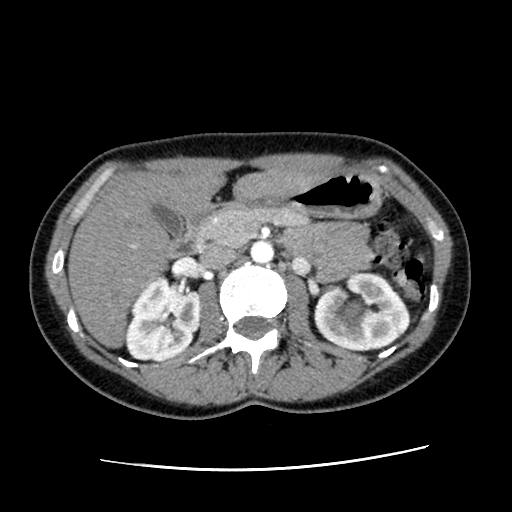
Picture 1: Axial slice of a contrast-enhanced CT, soft-tissue window (W 350, L 50).
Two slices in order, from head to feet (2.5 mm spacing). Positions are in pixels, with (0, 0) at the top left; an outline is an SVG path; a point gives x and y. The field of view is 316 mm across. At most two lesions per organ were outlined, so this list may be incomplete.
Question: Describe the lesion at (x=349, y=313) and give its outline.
Answer: Outer part of the tumor in the left kidney, 18 mm in long axis; outline M339 305H348L360 311L362 319L358 327L352 328L340 324L336 315V309Z.
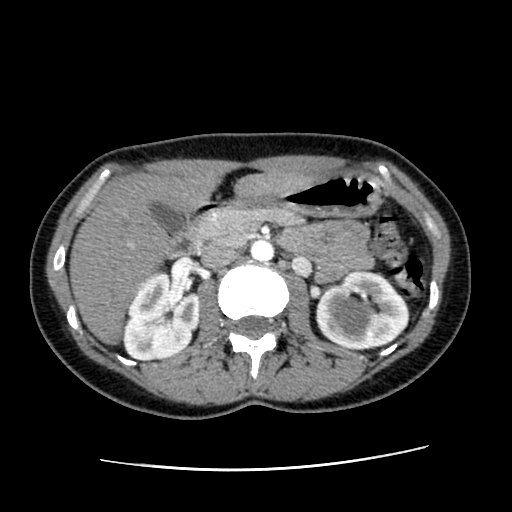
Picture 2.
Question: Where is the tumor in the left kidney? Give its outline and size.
Answer: Outline M343 293L368 305L372 312V320L366 334L353 336L339 330L329 312V302L332 295Z, 32 × 24 mm, averaging 45 HU.
The tumor in the left kidney proved to be clear cell RCC.